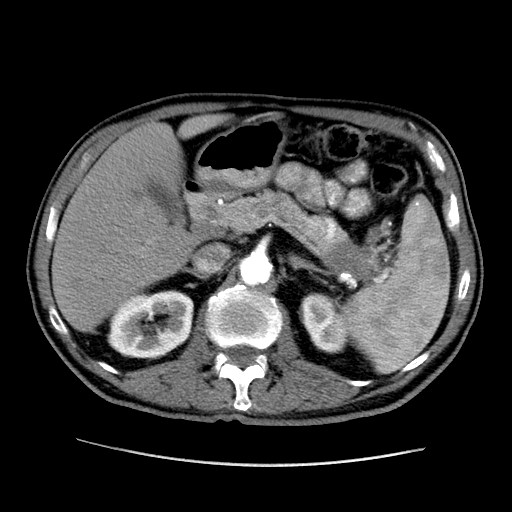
Picture 1: Axial slice of a CT, soft-tissue window.
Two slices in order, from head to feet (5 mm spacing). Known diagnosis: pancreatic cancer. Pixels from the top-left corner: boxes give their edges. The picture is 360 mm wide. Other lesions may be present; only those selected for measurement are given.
FINDINGS: Mass in the pancreas: 39 × 25 mm; box (left=323, top=240, right=373, bottom=281).
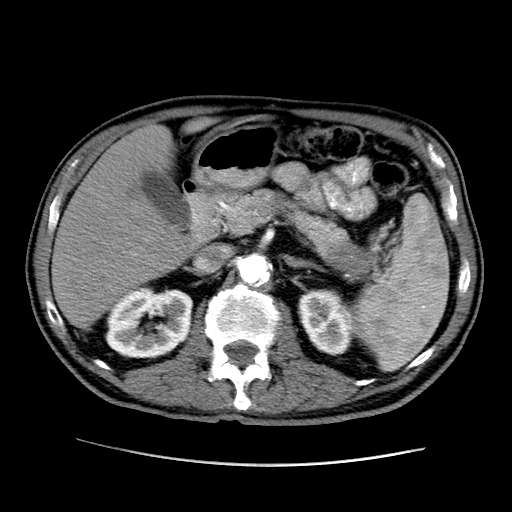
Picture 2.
FINDINGS: The picture shows a mass in the pancreas, 37 × 22 mm; box (left=324, top=241, right=374, bottom=280).